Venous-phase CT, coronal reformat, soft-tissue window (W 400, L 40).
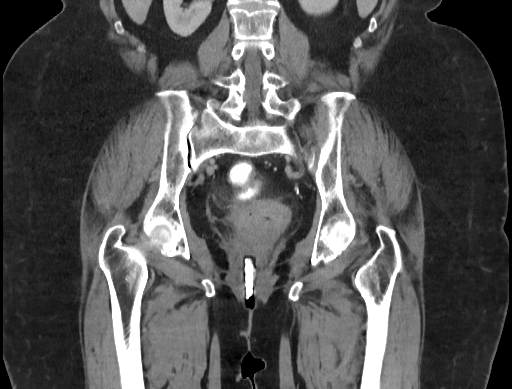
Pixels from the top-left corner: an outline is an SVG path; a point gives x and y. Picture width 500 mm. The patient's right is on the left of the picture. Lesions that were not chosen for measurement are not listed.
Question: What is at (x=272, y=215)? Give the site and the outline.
Answer: Uterus (wall and tumor together), 60 × 26 mm; outline M265 198L284 203L283 205L290 212L289 223H235L230 216L234 213L231 209Z.
Tissue diagnosis of the tumor in the uterus: endometrial carcinoma, endometrioid type.